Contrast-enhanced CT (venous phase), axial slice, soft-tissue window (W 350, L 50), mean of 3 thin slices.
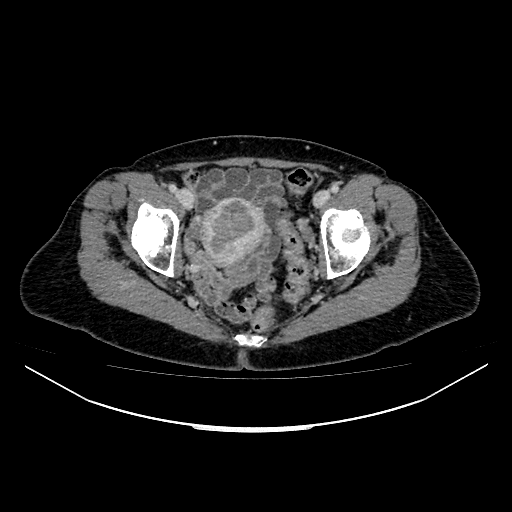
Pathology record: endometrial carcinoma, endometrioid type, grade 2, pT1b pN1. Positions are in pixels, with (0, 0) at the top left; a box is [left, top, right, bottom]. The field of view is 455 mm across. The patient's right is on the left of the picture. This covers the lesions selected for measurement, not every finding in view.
- Uterus with the tumor inside it: 63 × 56 mm, mean 85 HU; box [200, 198, 264, 264]